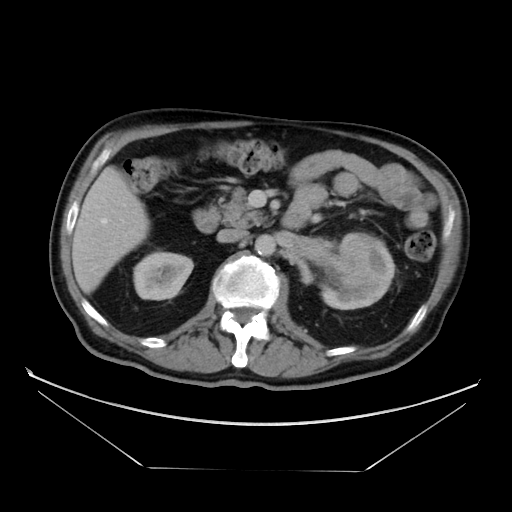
Picture 1: Axial slice of a contrast-enhanced CT, soft-tissue window.
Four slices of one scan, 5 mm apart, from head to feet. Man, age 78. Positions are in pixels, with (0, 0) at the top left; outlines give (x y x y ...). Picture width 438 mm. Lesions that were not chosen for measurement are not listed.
FINDINGS:
1. A tumor inside the left renal vein is seen (4.0 × 1.5 cm); outline (292 239 310 240 333 250 334 252 330 256 328 263 320 263 312 259 304 250 292 244 290 240).
2. Mass in the left kidney: 5.4 × 4.7 cm; outline (362 241 370 249 370 266 380 274 379 284 372 294 363 298 343 301 336 294 338 274 328 260 333 255 340 255 349 242).
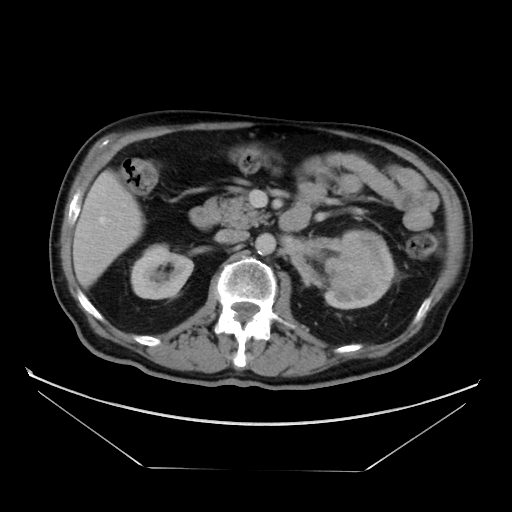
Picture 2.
FINDINGS: The picture shows a mass in the left kidney, 6.2 × 5.4 cm; outline (355 234 361 238 373 258 385 269 386 277 382 288 372 298 343 304 332 297 331 281 325 269 325 261 327 258 339 256 341 242 344 236).
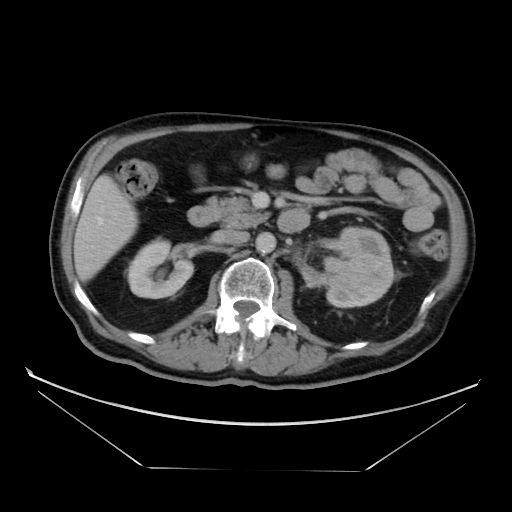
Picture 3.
FINDINGS: The picture shows a mass in the left kidney, 6.9 × 6.0 cm; outline (353 228 358 231 360 244 365 250 389 258 392 268 392 278 388 288 376 299 364 304 342 307 333 304 327 298 328 277 323 262 326 257 340 257 337 246 338 239 344 229).
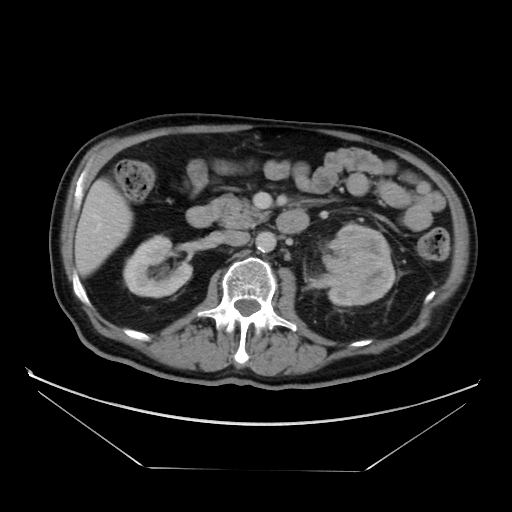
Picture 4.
FINDINGS: Mass in the left kidney: 7.0 × 6.3 cm; outline (347 225 355 225 368 231 372 253 378 254 382 249 388 251 394 277 387 290 378 298 368 302 340 305 329 297 331 280 322 258 325 254 332 255 332 245 339 231).
IMPRESSION: Pathology of the mass in the left kidney: clear cell RCC.